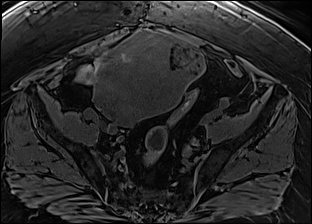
Picture 1: Axial slice of a post-contrast fat-suppressed T1-weighted MRI. 320 mm wide.
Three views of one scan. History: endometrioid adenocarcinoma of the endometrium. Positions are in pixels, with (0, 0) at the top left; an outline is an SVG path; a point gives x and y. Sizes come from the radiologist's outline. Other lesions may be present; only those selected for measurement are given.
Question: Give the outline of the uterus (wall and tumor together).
Answer: Outline M144 27L171 33L196 45L203 56L205 69L188 85L172 109L127 127L114 124L95 106L93 90L99 62L108 50L138 29Z, 123 mm in long axis.
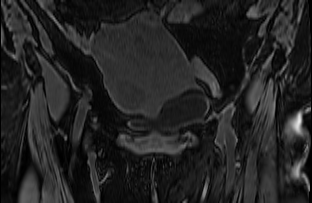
Picture 2: Coronal reformat of a post-contrast fat-suppressed T1-weighted MRI. 320 mm wide.
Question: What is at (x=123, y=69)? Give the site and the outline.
Answer: Uterus (wall and tumor together), 128 mm in long axis; outline M145 10L154 12L162 20L164 27L183 50L188 63L192 66L194 81L203 90L183 91L178 97L165 101L154 118H146L143 114H125L117 108L109 95L108 86L104 85L102 72L93 58L91 49L95 44L91 37L101 27L113 23H122Z.
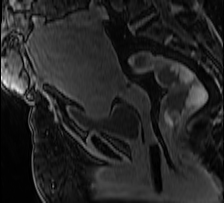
Picture 3: Post-contrast fat-suppressed T1-weighted MRI, sagittal reformat. 230 mm wide.
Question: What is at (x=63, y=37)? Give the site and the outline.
Answer: Uterus (wall and tumor together), 147 mm in long axis; outline M77 10H86L95 14L101 20L124 77L130 80L125 85L136 84L146 91L151 105L149 112H138L131 105L121 102L120 98L114 97L106 118L101 120L88 118L81 105L65 97L54 86L37 75L29 57L28 37L36 27L63 19Z.
Whole uterus (wall and tumor together): 125 × 90 mm across and 116 mm from top to bottom; volume about 560 mL.